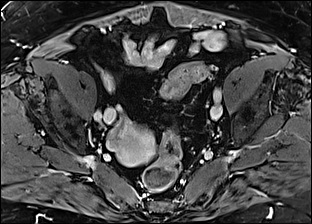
Picture 1: Axial slice of a post-contrast fat-suppressed T1-weighted MRI.
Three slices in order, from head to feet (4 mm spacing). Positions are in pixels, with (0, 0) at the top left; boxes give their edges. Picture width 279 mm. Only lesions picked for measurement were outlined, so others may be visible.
[{"finding": "uterus", "details": "43 × 39 mm", "box": "(left=115, top=120, right=156, bottom=167)"}]
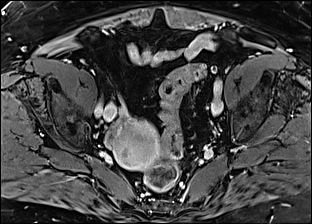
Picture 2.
[{"finding": "uterus (wall and tumor together)", "details": "50 mm in long axis", "box": "(left=113, top=117, right=159, bottom=170)"}]
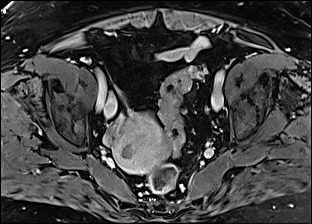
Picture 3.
[{"finding": "uterus (wall and tumor together)", "details": "58 × 47 mm", "box": "(left=112, top=111, right=165, bottom=174)"}]
Tissue diagnosis of the tumor in the uterus: endometrial carcinoma, endometrioid type.